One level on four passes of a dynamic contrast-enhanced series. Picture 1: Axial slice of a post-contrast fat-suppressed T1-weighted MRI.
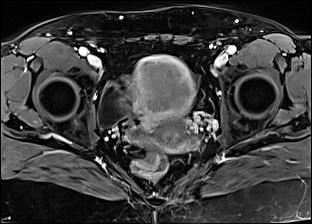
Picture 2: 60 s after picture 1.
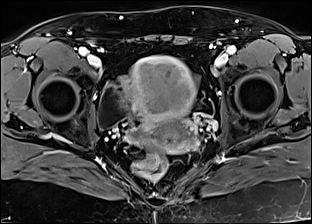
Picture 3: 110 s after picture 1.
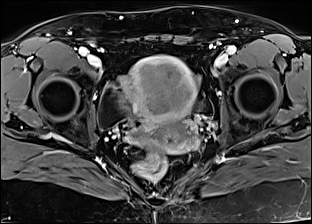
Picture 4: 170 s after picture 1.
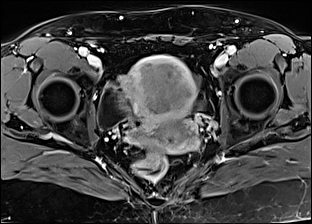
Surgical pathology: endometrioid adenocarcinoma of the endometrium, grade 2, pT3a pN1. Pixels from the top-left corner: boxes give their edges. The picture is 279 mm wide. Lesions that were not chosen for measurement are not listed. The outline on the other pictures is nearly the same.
- Uterus (wall and tumor together): 64 × 63 mm; box (left=128, top=55, right=196, bottom=122)